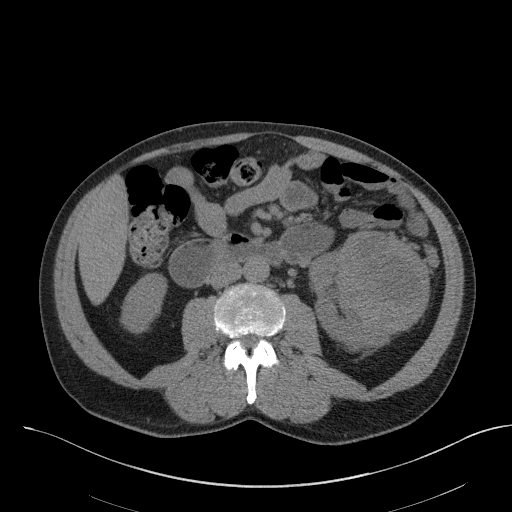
Picture 1: CT without IV contrast, axial slice, soft-tissue window.
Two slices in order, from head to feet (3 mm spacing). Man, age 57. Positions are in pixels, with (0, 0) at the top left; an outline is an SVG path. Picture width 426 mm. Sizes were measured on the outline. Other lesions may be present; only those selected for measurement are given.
FINDINGS: A mass in the left kidney is seen (91 mm in long axis); outline M362 231L388 235L411 247L424 263L428 280L426 305L416 321L406 328L394 332L375 328L341 301L337 284L338 261L345 242L352 234Z.
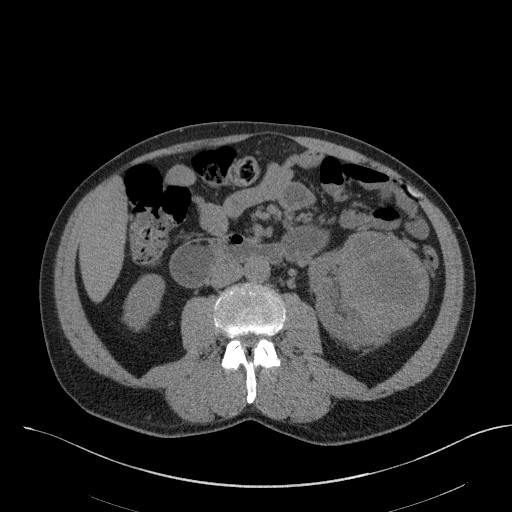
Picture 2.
FINDINGS: The picture shows a mass in the left kidney, 89 × 72 mm; outline M361 232L385 235L410 248L419 258L428 278V293L425 305L413 322L395 330H385L367 322L345 304L340 290L339 261L343 246L350 235Z.
IMPRESSION: Tissue diagnosis of the mass in the left kidney: renal cell carcinoma of the clear cell type.